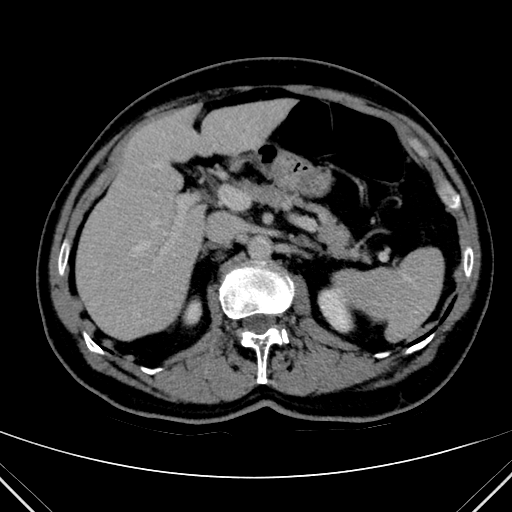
Picture 1: Axial slice of a contrast-enhanced CT, soft-tissue window, mean of 3 thin slices.
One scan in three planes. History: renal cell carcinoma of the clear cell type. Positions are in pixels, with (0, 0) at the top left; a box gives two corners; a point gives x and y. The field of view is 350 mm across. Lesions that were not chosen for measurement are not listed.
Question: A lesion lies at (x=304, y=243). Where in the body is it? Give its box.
Answer: Left adrenal lesion, 1.1 × 0.8 cm; box x1=294 y1=235 x2=309 y2=246.
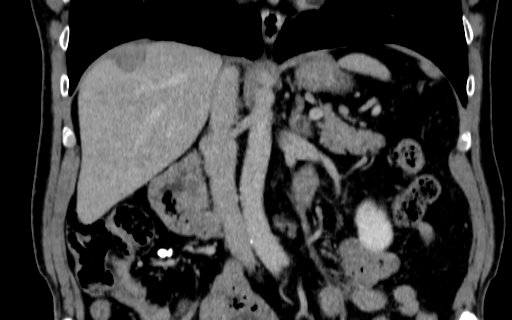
Picture 2: Coronal reformat of a contrast-enhanced CT, soft-tissue window.
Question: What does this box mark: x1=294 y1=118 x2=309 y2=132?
Answer: Left adrenal lesion, 1.3 × 1.0 cm.
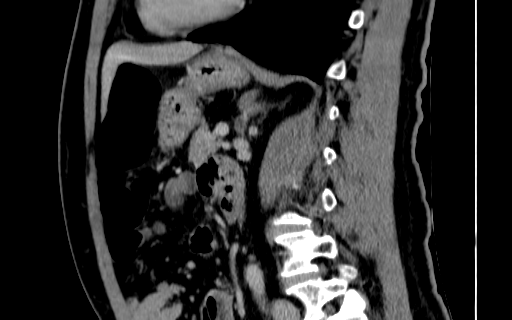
Picture 3: Contrast-enhanced CT, sagittal reformat, soft-tissue window (W 300, L 70).
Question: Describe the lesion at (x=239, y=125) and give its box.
Answer: Left adrenal lesion, 1.1 × 0.8 cm; box x1=235 y1=118 x2=246 y2=132.
In three dimensions the left adrenal lesion is 1.1 × 0.8 cm across and 1.0 cm from top to bottom, with a volume near 0.5 mL.